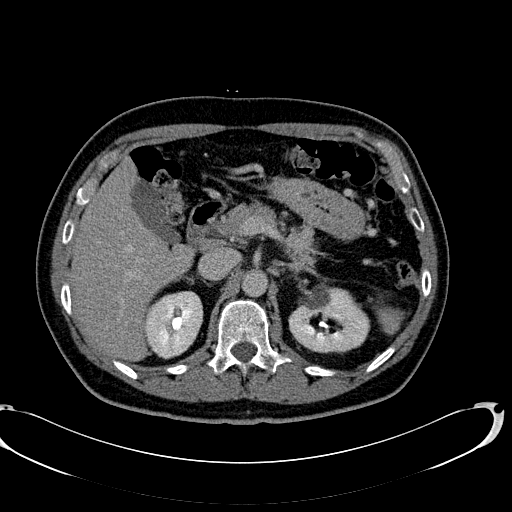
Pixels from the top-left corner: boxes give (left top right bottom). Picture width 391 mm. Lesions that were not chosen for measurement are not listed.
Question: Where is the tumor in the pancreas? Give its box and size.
Answer: Box (293 239 314 270), 26 × 16 mm.
Tissue diagnosis of the tumor in the pancreas: pancreatic ductal adenocarcinoma.
CT, axial slice, soft-tissue window.